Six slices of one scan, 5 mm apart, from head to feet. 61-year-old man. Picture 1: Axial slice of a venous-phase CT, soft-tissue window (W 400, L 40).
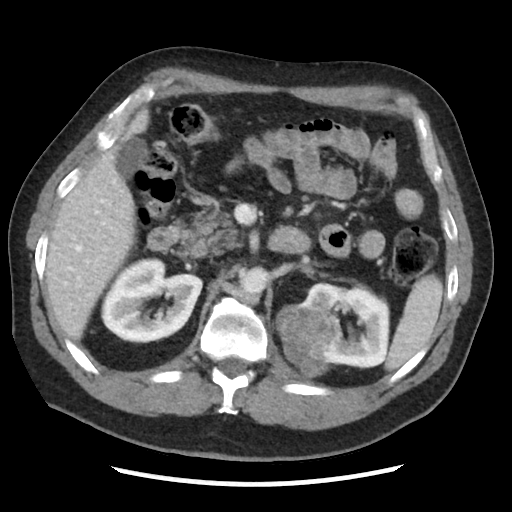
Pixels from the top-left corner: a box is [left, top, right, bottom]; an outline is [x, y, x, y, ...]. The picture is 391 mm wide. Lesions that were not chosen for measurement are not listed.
Measured lesion: A tumor in the left kidney is seen (59 × 41 mm); outline [287, 305, 303, 305, 322, 312, 331, 324, 332, 336, 327, 352, 327, 367, 317, 376, 303, 374, 284, 353, 276, 318, 278, 311].
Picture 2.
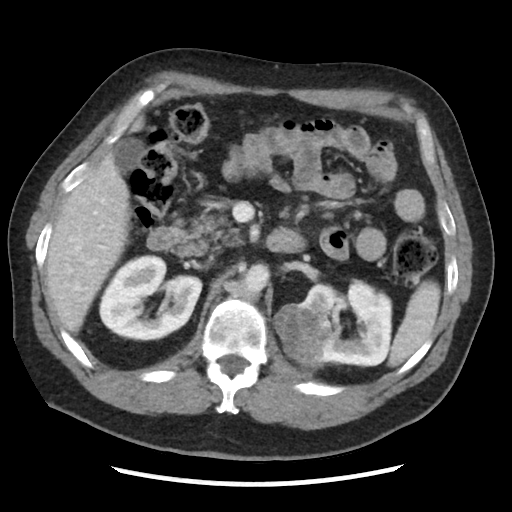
A tumor in the left kidney is seen (54 mm in long axis); outline [286, 304, 297, 304, 315, 311, 329, 326, 330, 335, 324, 347, 323, 360, 316, 368, 305, 367, 283, 349, 274, 318, 277, 310].
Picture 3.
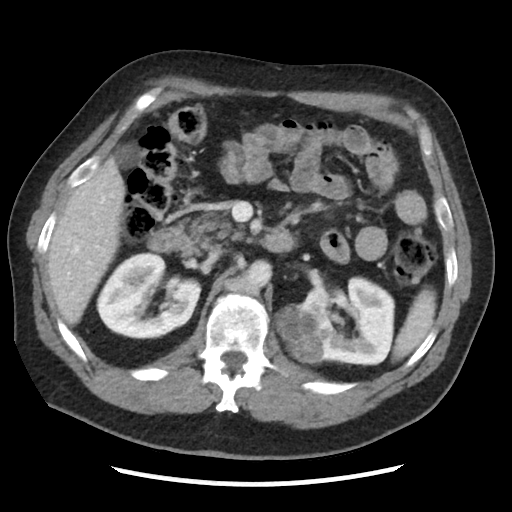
A tumor in the left kidney is seen (51 mm in long axis); outline [288, 304, 294, 304, 311, 313, 325, 329, 323, 357, 315, 364, 307, 364, 293, 358, 275, 329, 273, 319, 276, 312].
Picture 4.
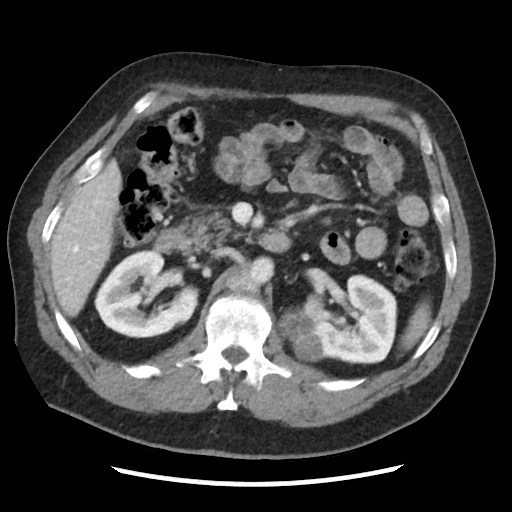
A tumor in the left kidney is seen (47 × 26 mm); outline [300, 308, 314, 321, 323, 346, 321, 359, 309, 361, 296, 356, 291, 342, 281, 336, 278, 329, 278, 319, 286, 309].
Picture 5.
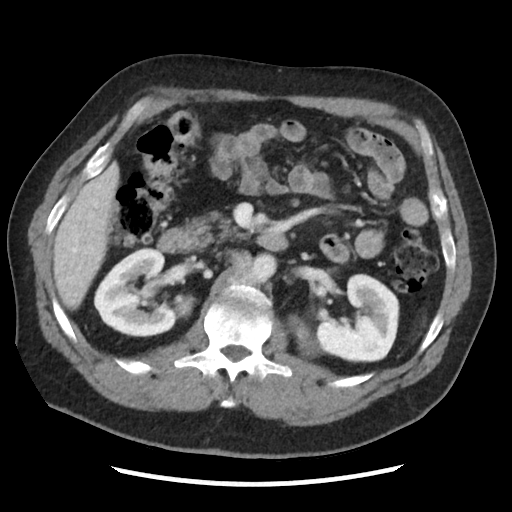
The picture shows the edge of the tumor in the left kidney, 39 × 18 mm; outline [289, 314, 299, 316, 312, 330, 320, 344, 321, 352, 319, 355, 313, 358, 307, 358, 299, 354, 295, 339, 287, 323].
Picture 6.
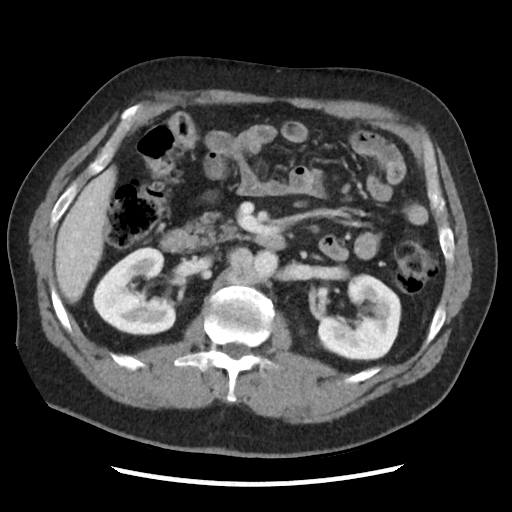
The picture shows the outer part of the tumor in the left kidney, 10 × 6 mm; box [299, 324, 306, 336].
Pathology of the tumor in the left kidney: clear cell RCC.